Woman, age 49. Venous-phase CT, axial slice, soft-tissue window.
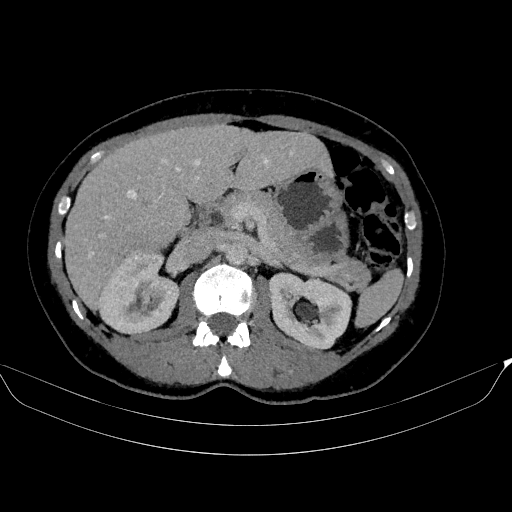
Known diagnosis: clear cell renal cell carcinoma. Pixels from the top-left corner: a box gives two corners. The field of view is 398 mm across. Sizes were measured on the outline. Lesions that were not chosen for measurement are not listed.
FINDINGS: The picture shows the edge of the mass in the right kidney, 1.7 cm in long axis; box x1=135 y1=241 x2=154 y2=253.